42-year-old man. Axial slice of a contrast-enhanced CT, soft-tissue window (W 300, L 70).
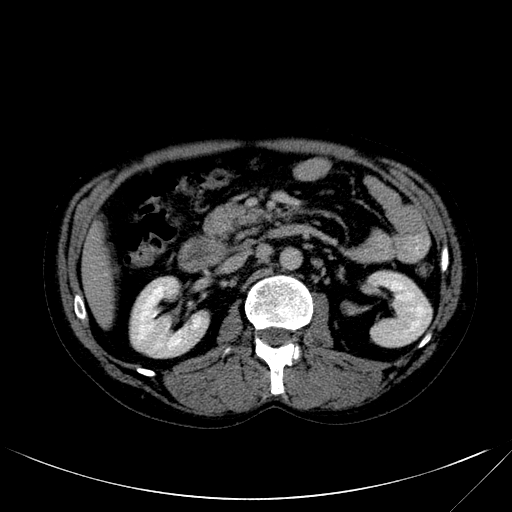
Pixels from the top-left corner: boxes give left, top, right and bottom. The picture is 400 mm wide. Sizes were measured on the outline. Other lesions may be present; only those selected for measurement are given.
Measured lesion: The picture shows a retroperitoneal lymph node, 16 × 16 mm, about 75 HU; <box>256 244 273 262</box>.